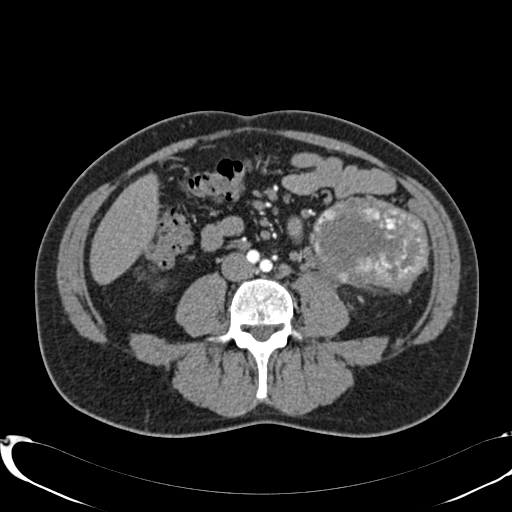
Picture 1: Contrast-enhanced CT (arterial phase), axial slice, soft-tissue window (W 400, L 40), mean of 3 thin slices. 382 mm wide.
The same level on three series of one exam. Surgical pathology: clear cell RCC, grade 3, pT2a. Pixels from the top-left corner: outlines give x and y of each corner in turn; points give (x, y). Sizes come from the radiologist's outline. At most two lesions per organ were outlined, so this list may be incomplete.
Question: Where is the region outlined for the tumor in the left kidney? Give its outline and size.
Answer: <outline>357 196 368 196 407 211 420 220 427 235 428 250 423 268 405 291 331 274 322 268 313 253 312 232 317 218 336 203</outline>, 88 mm in long axis, about 60 HU.
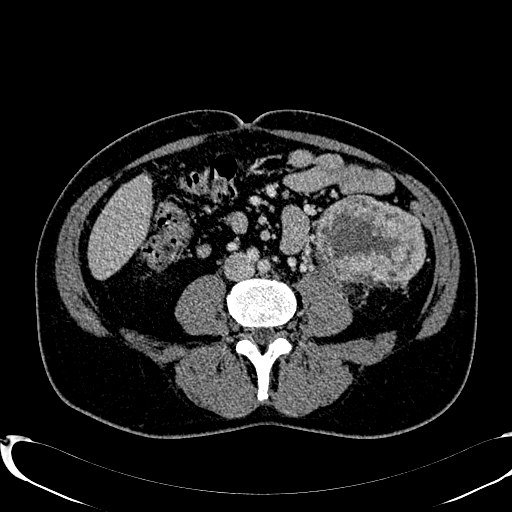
Picture 2: Axial slice of a contrast-enhanced CT (venous phase), soft-tissue window (W 300, L 70). 382 mm wide.
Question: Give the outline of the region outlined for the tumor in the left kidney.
Answer: <outline>367 196 410 213 419 220 425 253 421 265 407 284 399 287 390 287 376 280 346 283 331 280 324 274 316 256 317 227 324 211 347 197</outline>, 84 × 69 mm, mean 70 HU.
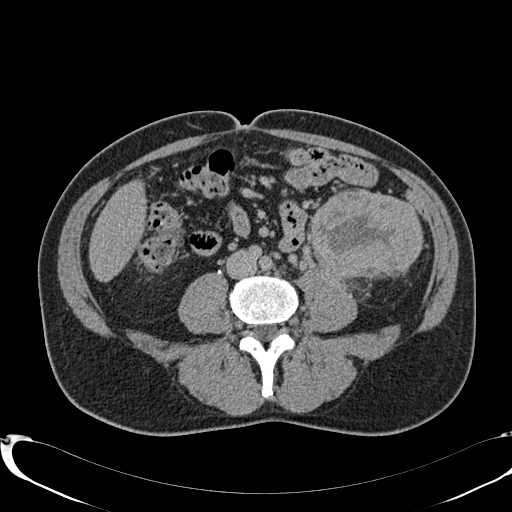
Picture 3: Contrast-enhanced CT (delayed phase), axial slice, soft-tissue window (W 400, L 40), mean of 3 thin slices. 383 mm wide.
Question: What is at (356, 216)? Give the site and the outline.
Answer: Region outlined for the tumor in the left kidney, 83 × 60 mm, mean 60 HU; <outline>365 191 397 197 408 202 417 214 421 227 419 252 408 269 398 272 326 265 319 259 313 246 312 229 316 215 332 198 348 192</outline>.
Mean attenuation of the region outlined for the tumor in the left kidney: 60 HU on picture 1 (arterial phase), 70 HU on picture 2 (venous phase) and 60 HU on picture 3 (delayed phase).